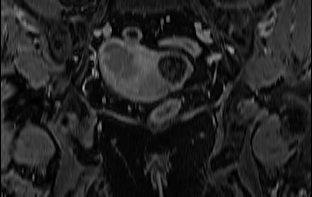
Coronal reformat of a post-contrast fat-suppressed T1-weighted MRI.
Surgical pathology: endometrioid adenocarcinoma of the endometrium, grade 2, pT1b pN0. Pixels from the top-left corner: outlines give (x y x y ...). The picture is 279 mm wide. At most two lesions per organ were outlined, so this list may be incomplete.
- Tumor-bearing uterus: 87 mm in long axis; outline (118 36 128 42 138 43 154 51 179 49 187 56 193 68 181 86 160 100 133 102 107 87 100 68 98 49 107 38)